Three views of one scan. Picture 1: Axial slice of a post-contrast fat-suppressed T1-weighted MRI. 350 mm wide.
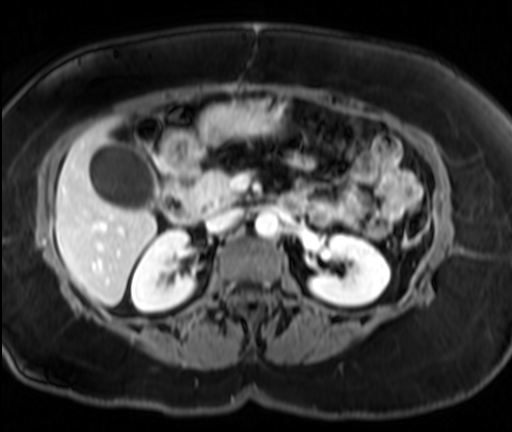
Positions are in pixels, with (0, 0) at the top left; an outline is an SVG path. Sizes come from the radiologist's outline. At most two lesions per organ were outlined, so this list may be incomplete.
Mass in the head of the pancreas: 3.2 × 2.8 cm; outline M208 173L223 174L229 181V187L234 196L233 203L213 215H202L197 206L196 185L203 175Z.
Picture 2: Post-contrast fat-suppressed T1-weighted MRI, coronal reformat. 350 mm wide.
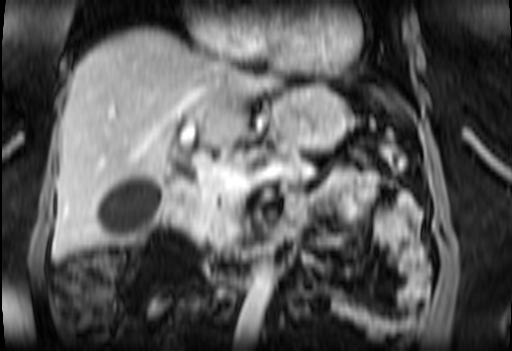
The picture shows a mass in the head of the pancreas, 3.1 cm in long axis; outline M196 216H233L230 229L232 244L212 245L197 239L193 235L192 226Z.
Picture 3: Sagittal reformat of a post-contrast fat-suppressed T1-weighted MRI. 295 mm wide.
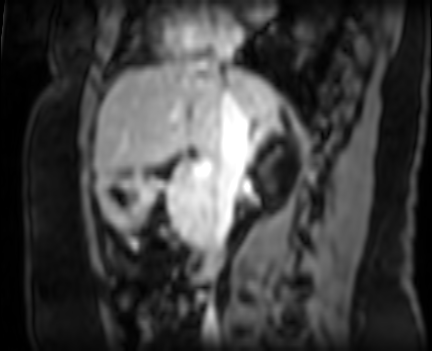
Mass in the head of the pancreas: 2.9 × 2.1 cm; outline M173 216H215L208 225L207 235L201 244L190 245L181 239L183 233Z.
Over the whole scan the mass in the head of the pancreas measures 3.2 × 2.8 cm across and 2.1 cm from top to bottom, about 8.3 mL.
Tissue diagnosis of the mass in the head of the pancreas: ductal adenocarcinoma of the pancreas.